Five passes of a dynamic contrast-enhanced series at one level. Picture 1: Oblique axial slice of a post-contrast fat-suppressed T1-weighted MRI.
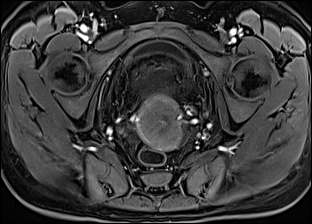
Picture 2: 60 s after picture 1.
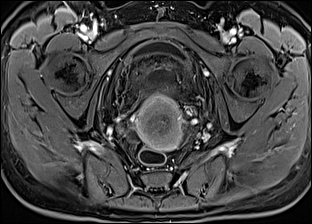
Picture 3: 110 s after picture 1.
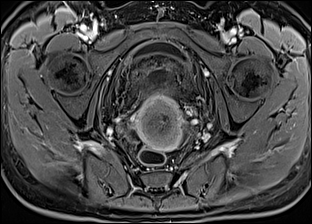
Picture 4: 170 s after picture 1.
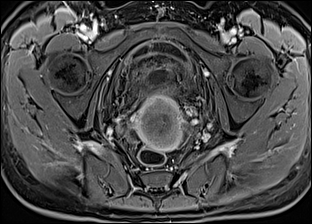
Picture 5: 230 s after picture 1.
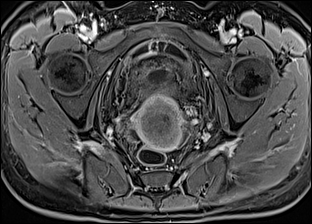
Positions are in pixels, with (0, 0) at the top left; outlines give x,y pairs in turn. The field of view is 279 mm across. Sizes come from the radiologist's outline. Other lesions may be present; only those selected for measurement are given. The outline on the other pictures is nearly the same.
- Uterus: 52 × 43 mm; outline (157,95,172,98,182,115,181,140,170,151,157,150,145,144,136,129,140,106,147,98)